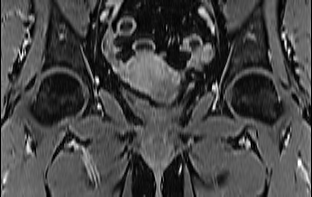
Coronal reformat of a fat-suppressed T1-weighted MRI.
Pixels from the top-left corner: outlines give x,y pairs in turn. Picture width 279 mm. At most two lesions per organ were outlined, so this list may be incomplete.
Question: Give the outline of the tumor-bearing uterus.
Answer: Outline (140,49,147,49,159,56,168,65,167,72,171,75,168,80,159,83,150,89,146,89,133,84,130,78,132,72,128,71,125,67,120,65,125,64), 47 mm in long axis.
Tissue diagnosis of the tumor in the uterus: endometrial carcinoma, endometrioid type.